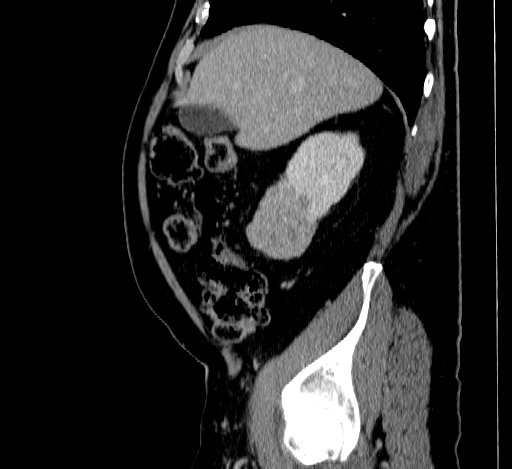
TECHNIQUE: Delayed-phase CT, sagittal reformat, soft-tissue window.
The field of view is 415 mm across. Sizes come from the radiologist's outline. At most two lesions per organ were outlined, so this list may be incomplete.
FINDINGS: The picture shows a mass in the right kidney, 66 × 56 mm.
IMPRESSION: Tissue diagnosis of the mass in the right kidney: clear cell renal cell carcinoma.